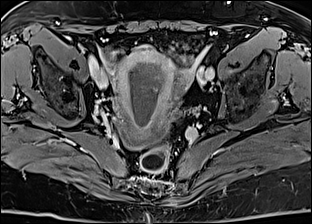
Picture 1: Post-contrast fat-suppressed T1-weighted MRI, axial slice.
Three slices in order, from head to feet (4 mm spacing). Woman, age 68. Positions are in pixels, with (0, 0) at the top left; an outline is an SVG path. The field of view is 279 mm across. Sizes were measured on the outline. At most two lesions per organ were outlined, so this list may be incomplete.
- Tumor-bearing uterus: 82 mm in long axis; outline M149 50L172 60L175 73L163 111L148 137L137 140L132 136L131 121L120 103L118 68L126 55Z
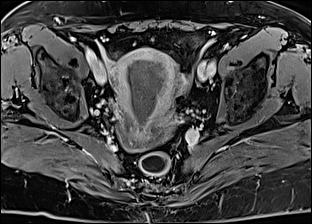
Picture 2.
- Tumor-bearing uterus: 87 × 54 mm; outline M153 48L165 53L174 61L175 75L167 112L151 126L148 140L137 143L129 136L131 122L120 105L116 65L121 56L132 50Z
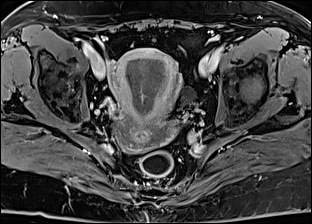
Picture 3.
- Tumor-bearing uterus: 88 × 55 mm; outline M146 47L171 55L176 62V75L166 107L148 125L149 140L139 144L131 138L134 123L115 92V71L122 55L135 48Z
Pathology of the tumor in the uterus: endometrioid endometrial carcinoma.